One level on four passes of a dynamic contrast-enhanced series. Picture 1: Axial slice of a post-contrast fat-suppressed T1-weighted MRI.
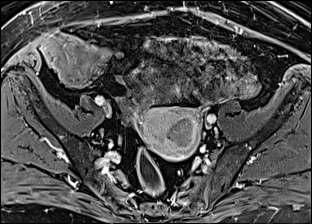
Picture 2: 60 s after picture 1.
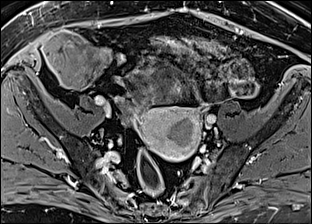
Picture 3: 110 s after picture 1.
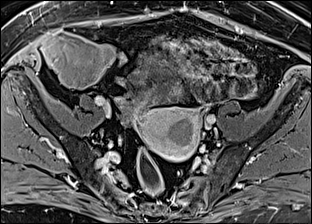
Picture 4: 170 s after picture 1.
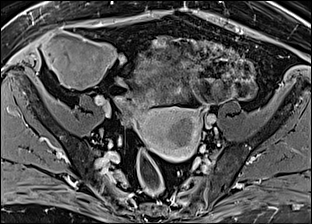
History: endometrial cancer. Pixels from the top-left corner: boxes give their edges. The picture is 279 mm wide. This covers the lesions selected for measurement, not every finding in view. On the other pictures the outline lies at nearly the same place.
[{"finding": "uterus (wall and tumor together)", "details": "55 × 44 mm", "box": "(left=139, top=108, right=200, bottom=157)"}]